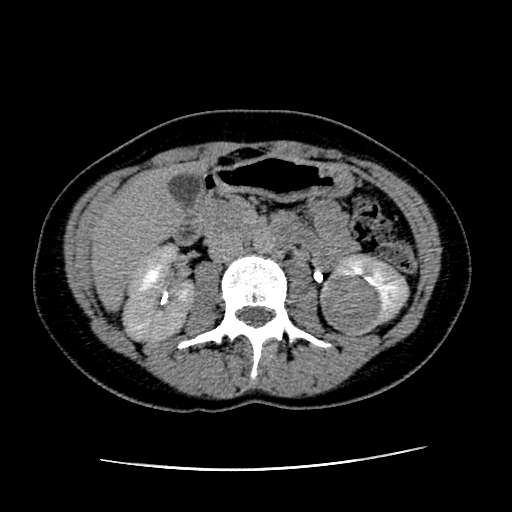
Delayed-phase CT, axial slice, soft-tissue window (W 300, L 70).
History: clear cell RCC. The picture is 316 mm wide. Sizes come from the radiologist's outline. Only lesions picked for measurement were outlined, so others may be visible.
A mass in the left kidney is seen (37 × 35 mm).